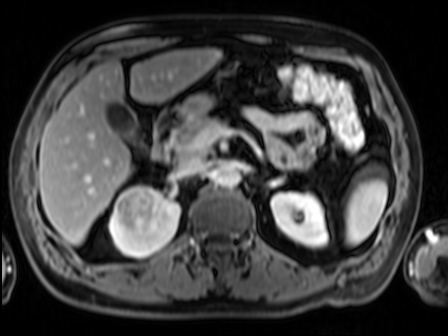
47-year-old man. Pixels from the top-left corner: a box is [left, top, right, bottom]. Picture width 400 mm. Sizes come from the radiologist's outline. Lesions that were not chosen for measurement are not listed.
[{"finding": "mass in the right kidney", "details": "4.9 × 4.3 cm", "box": "[115, 186, 168, 233]"}]
The mass in the right kidney proved to be clear cell renal cell carcinoma.
Axial slice of a post-contrast fat-suppressed T1-weighted MRI.